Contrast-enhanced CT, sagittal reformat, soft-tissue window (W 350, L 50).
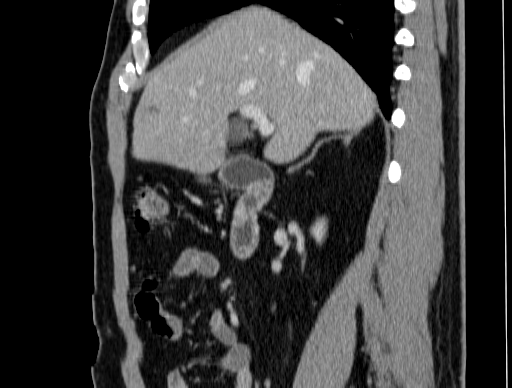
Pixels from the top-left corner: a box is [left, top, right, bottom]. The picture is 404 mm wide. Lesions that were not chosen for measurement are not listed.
[{"finding": "hepatic lesion", "details": "19 × 10 mm, mean 50 HU", "box": "[139, 103, 162, 115]"}]